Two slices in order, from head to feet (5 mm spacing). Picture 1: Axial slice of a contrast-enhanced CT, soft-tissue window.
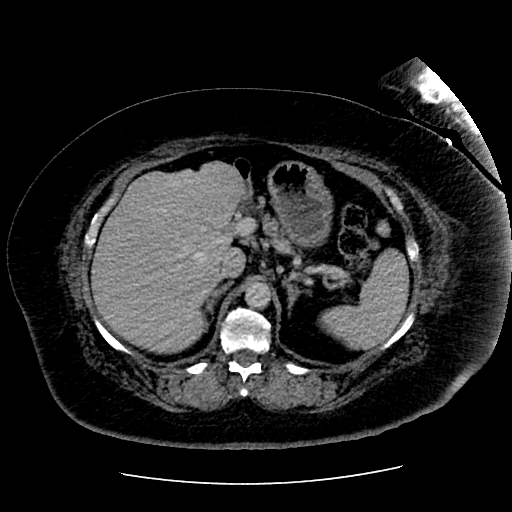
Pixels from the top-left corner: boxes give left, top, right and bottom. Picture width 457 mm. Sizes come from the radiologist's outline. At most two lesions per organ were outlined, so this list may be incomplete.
Right adrenal lesion (no. 1): 1.5 × 1.0 cm; <box>202 308 213 323</box>. The outer part of the right adrenal lesion (no. 2) is seen (1.1 cm in long axis); <box>206 295 215 305</box>.
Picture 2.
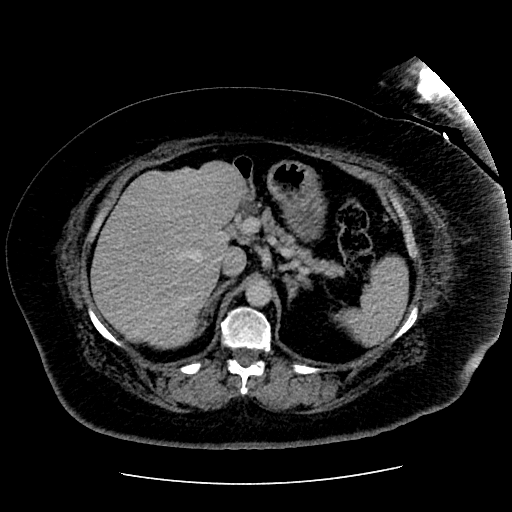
The picture shows a right adrenal lesion (no. 1), 1.4 × 1.1 cm; <box>201 309 212 324</box>.